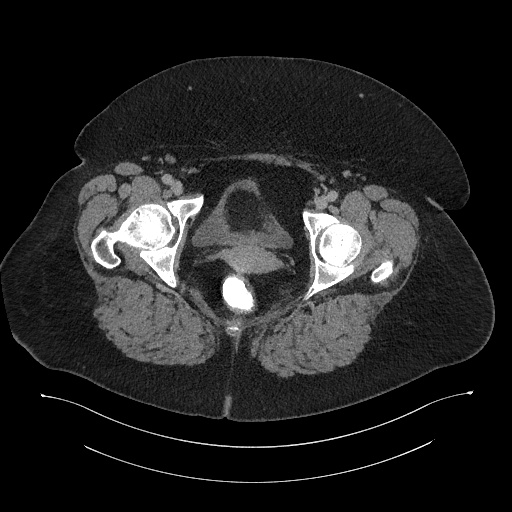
Picture 1: Contrast-enhanced CT (venous phase), axial slice, soft-tissue window.
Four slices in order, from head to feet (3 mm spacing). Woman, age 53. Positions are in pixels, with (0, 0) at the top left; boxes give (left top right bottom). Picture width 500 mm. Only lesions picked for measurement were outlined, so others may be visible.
- Uterus: 6.3 × 2.8 cm; box (220 245 283 273)
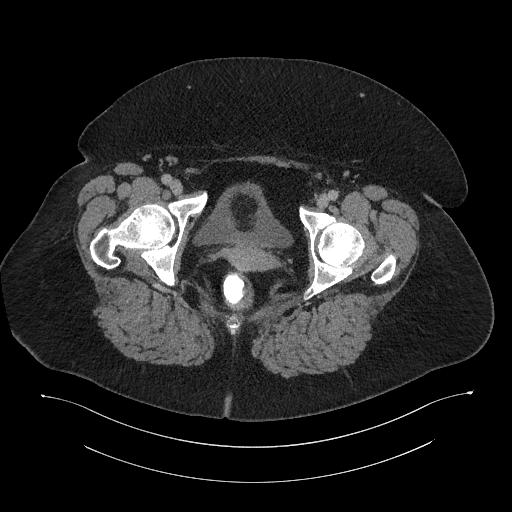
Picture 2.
- Outer part of the uterus: 6.1 cm in long axis; box (221 246 281 271)
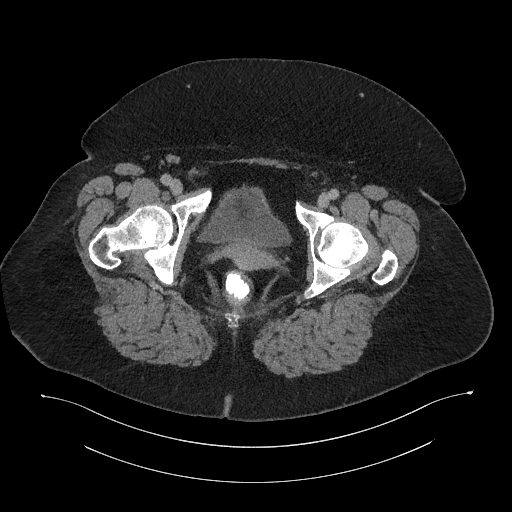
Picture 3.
- Outer part of the uterus: 5.8 cm in long axis; box (222 245 279 270)
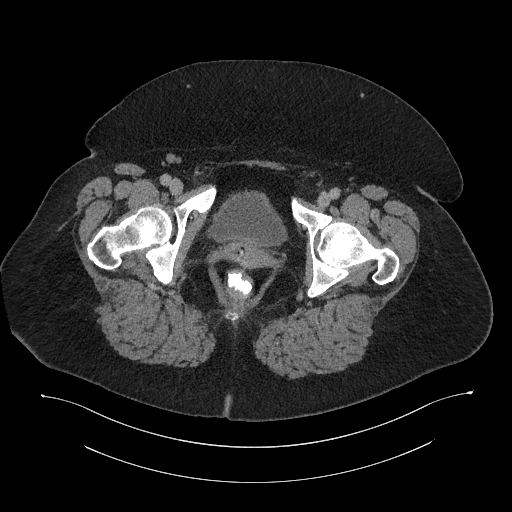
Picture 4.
- Edge of the uterus: 5.8 × 2.3 cm; box (219 242 277 267)